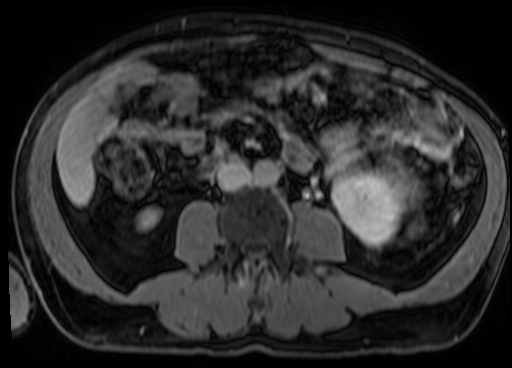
Post-contrast fat-suppressed T1-weighted MRI, axial slice.
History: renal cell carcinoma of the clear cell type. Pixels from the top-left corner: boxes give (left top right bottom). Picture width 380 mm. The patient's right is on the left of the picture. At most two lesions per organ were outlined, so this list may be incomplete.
Measured lesion: Outer part of the left renal mass: 42 mm in long axis; box (374 168 426 212).